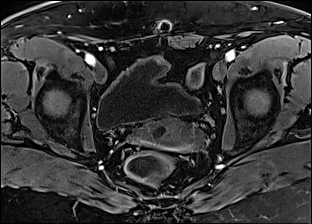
Picture 1: Post-contrast fat-suppressed T1-weighted MRI, axial slice.
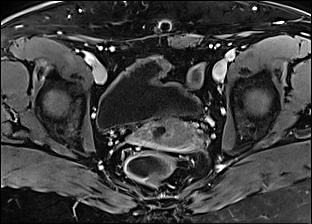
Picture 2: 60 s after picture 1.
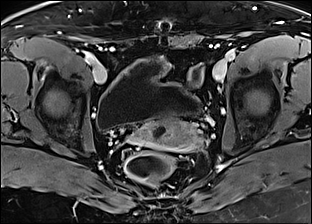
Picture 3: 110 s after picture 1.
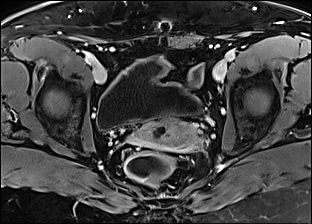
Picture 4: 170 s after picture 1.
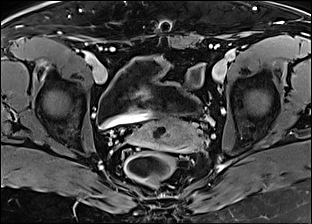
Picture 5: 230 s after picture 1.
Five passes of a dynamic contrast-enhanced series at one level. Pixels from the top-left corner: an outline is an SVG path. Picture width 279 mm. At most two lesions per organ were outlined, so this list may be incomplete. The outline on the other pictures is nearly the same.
Uterus: 56 × 29 mm; outline M164 117H171L192 126L198 139L195 143L182 148L167 149L138 141L136 135L145 125Z.
Signal of the uterus, relative to picture 1: 1.5× on picture 2, 1.7× on picture 3, 1.7× on picture 4 and 1.8× on picture 5.